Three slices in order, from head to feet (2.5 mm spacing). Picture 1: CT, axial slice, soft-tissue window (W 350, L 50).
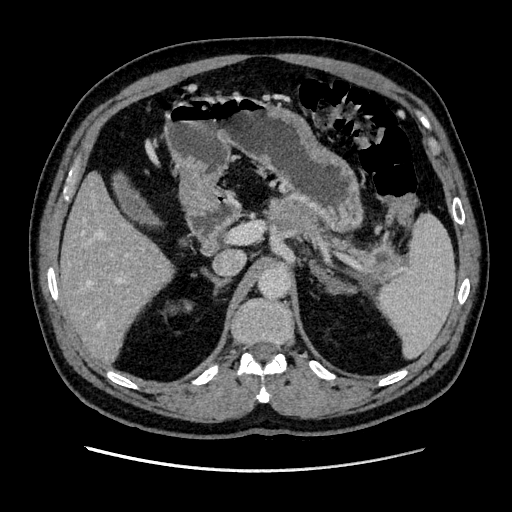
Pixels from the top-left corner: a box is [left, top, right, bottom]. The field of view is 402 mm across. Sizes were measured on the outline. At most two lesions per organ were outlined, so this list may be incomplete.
FINDINGS: Outlined region in the pancreas: 36 mm in long axis, averaging 55 HU; box [368, 242, 409, 284].
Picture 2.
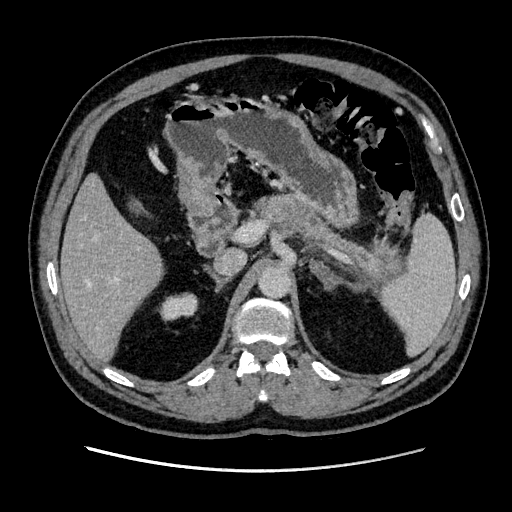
FINDINGS: The outlined region in the pancreas is seen (34 × 31 mm, mean 50 HU); box [372, 244, 408, 285].
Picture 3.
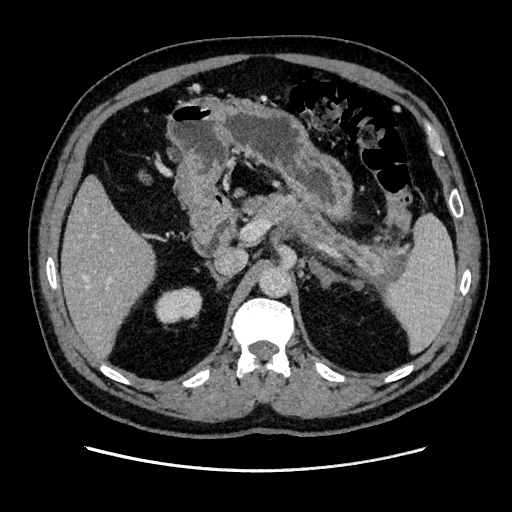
FINDINGS: Outlined region in the pancreas: 34 × 22 mm, about 35 HU; box [377, 251, 406, 286].